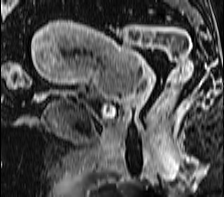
Sagittal reformat of a post-contrast fat-suppressed T1-weighted MRI.
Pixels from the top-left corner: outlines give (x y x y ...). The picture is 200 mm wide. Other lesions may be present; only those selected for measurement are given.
- Uterus with the tumor inside it: 118 × 64 mm; outline (55 18 65 18 94 27 121 46 130 47 141 54 156 79 138 115 124 115 122 106 115 100 104 100 94 85 54 84 38 75 31 56 32 38 38 29)
The tumor in the uterus proved to be endometrioid adenocarcinoma of the endometrium.